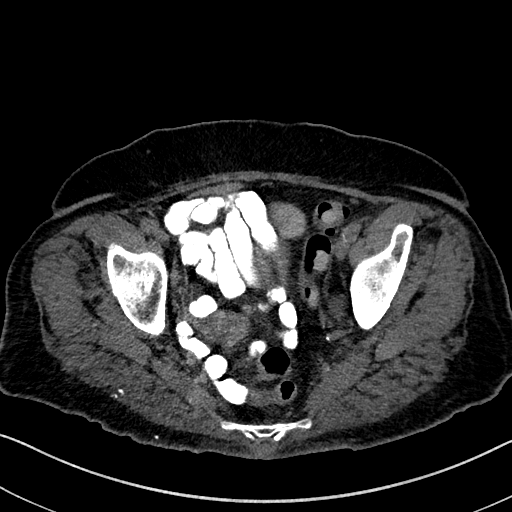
Picture 1: Axial slice of a CT, soft-tissue window (W 450, L 110).
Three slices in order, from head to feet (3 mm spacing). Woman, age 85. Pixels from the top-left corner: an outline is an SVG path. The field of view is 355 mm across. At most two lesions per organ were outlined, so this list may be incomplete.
Uterus with the tumor inside it: 4.0 × 2.5 cm, about 65 HU; outline M224 309L248 317L250 327L245 337L232 346H226L203 336L195 327L194 321Z. Left iliac lymph node: 1.9 × 1.5 cm, mean 5 HU; outline M335 294H343L347 300L346 315L341 320L332 318L327 311V303L329 298Z.
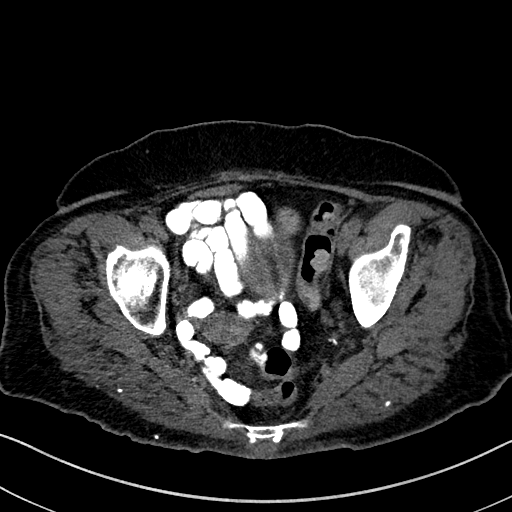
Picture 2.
The uterus with the tumor inside it is seen (4.1 × 2.3 cm, mean 60 HU); outline M222 311L249 320L253 327L245 340L237 345L215 343L205 337L195 322Z. The picture shows the outer part of the left iliac lymph node, 1.5 × 1.0 cm; outline M334 297H339L341 299L343 313L340 317L334 316L329 308L330 301Z.
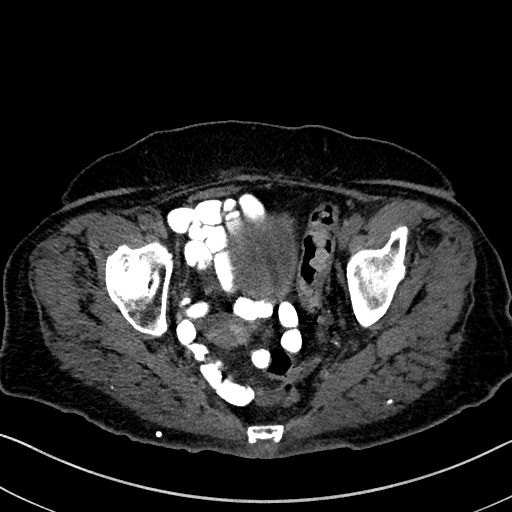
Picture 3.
Uterus with the tumor inside it: 4.3 cm in long axis, mean 70 HU; outline M227 313L246 323H257V326L248 341L226 348L206 339L196 322L213 314Z.
Tissue diagnosis of the tumor in the uterus: endometrial carcinoma, endometrioid type.